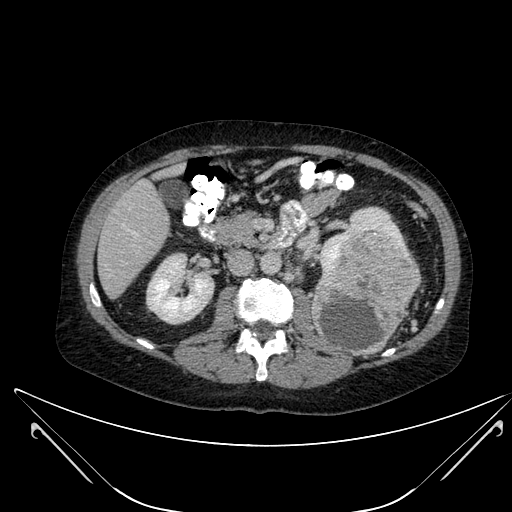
TECHNIQUE: Axial slice of a contrast-enhanced CT (venous phase), soft-tissue window (W 350, L 50).
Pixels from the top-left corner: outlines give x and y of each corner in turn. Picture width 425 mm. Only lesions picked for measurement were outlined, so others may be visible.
FINDINGS: A mass in the left kidney is seen (10.9 cm in long axis, mean 70 HU); <outline>354 230 389 230 396 235 416 265 420 277 416 289 406 305 403 317 383 346 377 351 354 352 331 347 319 336 312 316 312 300 324 270 336 256 347 233</outline>.
IMPRESSION: The mass in the left kidney proved to be clear cell RCC.